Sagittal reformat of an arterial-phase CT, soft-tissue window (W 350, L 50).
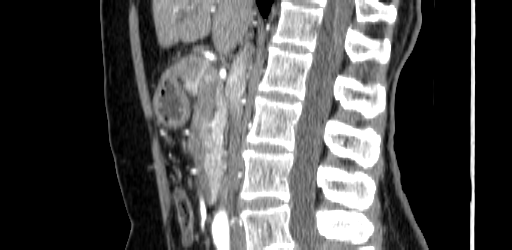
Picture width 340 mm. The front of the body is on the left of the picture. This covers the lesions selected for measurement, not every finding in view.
- Mass in the body of the pancreas: 21 mm in long axis
Tissue diagnosis of the mass in the body of the pancreas: pancreatic ductal adenocarcinoma.